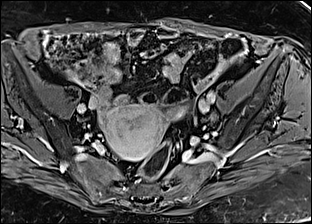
Picture 1: Axial slice of a post-contrast fat-suppressed T1-weighted MRI.
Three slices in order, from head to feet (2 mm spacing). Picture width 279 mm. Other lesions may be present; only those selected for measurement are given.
Uterus with the tumor inside it: 58 × 50 mm.
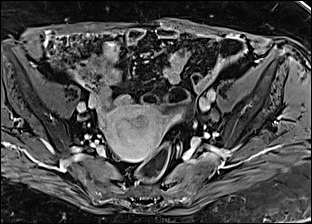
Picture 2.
Uterus with the tumor inside it: 57 mm in long axis.
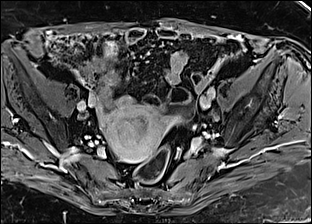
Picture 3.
The picture shows the uterus with the tumor inside it, 57 × 52 mm.
Tissue diagnosis of the tumor in the uterus: endometrioid endometrial carcinoma.